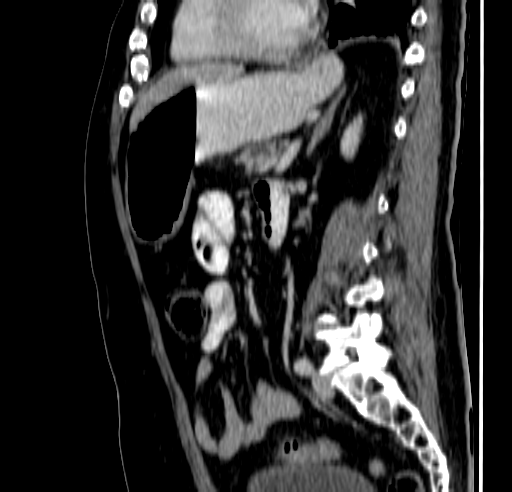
Sagittal reformat of a contrast-enhanced CT, soft-tissue window.
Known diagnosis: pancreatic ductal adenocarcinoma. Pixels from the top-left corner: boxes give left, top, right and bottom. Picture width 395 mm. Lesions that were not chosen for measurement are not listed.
The region outlined as the pancreatic duct is seen; <box>240 142 279 158</box>.